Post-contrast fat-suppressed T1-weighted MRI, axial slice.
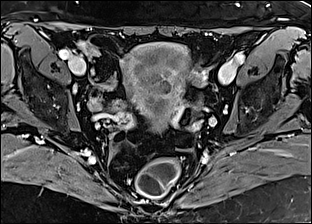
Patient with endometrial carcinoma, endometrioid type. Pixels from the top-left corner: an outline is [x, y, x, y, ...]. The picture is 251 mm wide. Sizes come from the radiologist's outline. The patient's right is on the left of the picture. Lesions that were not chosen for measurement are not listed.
- Uterus (wall and tumor together): 6.7 × 4.9 cm; outline [164, 41, 185, 47, 189, 61, 180, 100, 170, 117, 158, 123, 145, 116, 133, 98, 128, 78, 128, 58, 141, 44]